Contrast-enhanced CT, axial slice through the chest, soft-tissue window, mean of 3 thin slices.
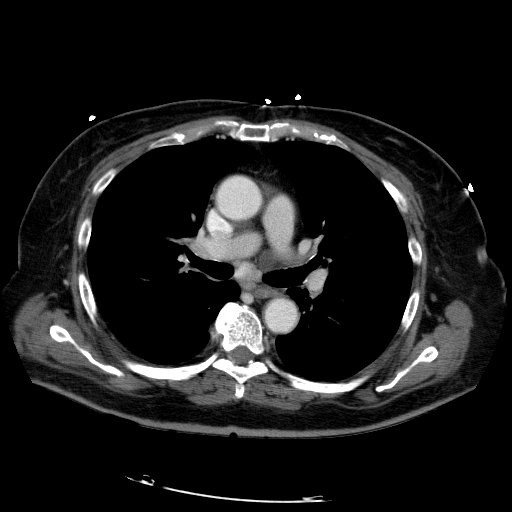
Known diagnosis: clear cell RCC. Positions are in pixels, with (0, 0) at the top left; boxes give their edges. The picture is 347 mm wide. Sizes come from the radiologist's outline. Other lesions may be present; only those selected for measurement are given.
FINDINGS: Mediastinal lymph node: 21 × 17 mm; box (left=235, top=261, right=261, bottom=289).